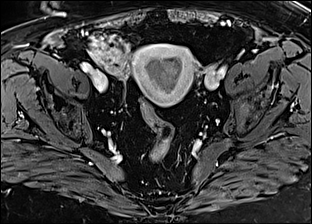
Picture 1: Axial slice of a post-contrast fat-suppressed T1-weighted MRI.
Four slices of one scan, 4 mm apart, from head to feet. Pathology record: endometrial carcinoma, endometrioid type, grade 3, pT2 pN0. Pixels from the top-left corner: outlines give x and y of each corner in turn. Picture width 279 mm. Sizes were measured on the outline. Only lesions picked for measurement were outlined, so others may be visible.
Uterus (wall and tumor together): 61 × 56 mm; <outline>171 44 185 47 194 59 194 74 189 90 177 103 161 106 141 89 133 72 132 60 135 50 142 46</outline>.
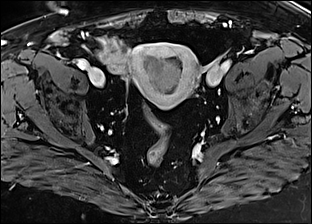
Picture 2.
The picture shows the uterus (wall and tumor together), 63 × 59 mm; <outline>169 43 185 46 197 60 198 73 193 86 181 102 171 108 158 107 141 94 134 81 130 59 133 49 140 45</outline>.
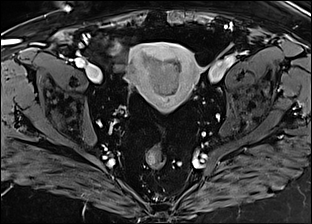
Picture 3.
The uterus (wall and tumor together) is seen (68 × 61 mm); <outline>157 42 180 45 193 55 199 68 198 81 179 106 162 113 138 93 129 78 130 48</outline>.
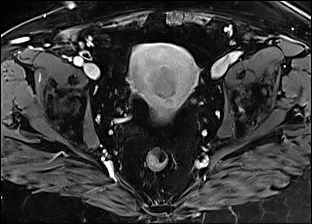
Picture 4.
Uterus (wall and tumor together): 76 × 61 mm; <outline>140 43 176 45 191 55 199 71 196 86 171 120 162 124 152 120 149 105 129 79 131 53</outline>.